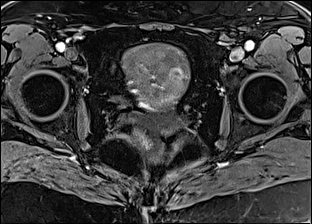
Picture 1: Post-contrast fat-suppressed T1-weighted MRI, axial slice.
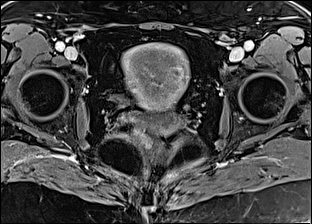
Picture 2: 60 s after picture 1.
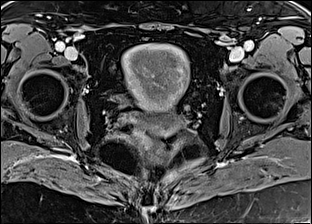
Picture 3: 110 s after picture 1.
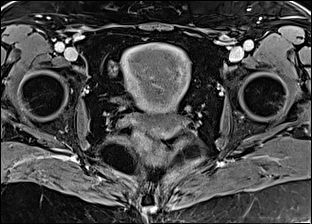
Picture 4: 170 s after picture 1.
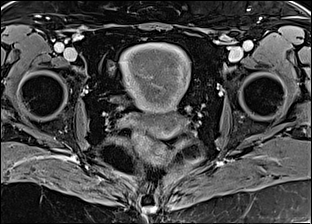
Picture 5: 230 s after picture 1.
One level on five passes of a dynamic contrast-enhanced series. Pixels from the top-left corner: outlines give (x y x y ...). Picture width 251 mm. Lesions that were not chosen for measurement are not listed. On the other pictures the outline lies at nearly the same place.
- Uterus with the tumor inside it: 6.3 cm in long axis; outline (166 43 180 47 186 55 190 69 186 89 175 108 165 116 156 117 145 113 126 86 121 71 121 58 132 46)
The tumor in the uterus proved to be endometrioid adenocarcinoma of the endometrium.